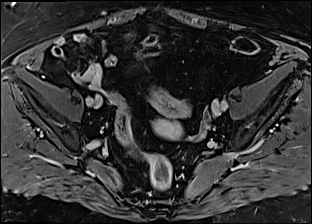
TECHNIQUE: Axial slice of a post-contrast fat-suppressed T1-weighted MRI.
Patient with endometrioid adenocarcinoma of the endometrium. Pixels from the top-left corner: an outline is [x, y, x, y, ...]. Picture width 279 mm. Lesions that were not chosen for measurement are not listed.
FINDINGS: The outer part of the uterus is seen (31 mm in long axis); outline [157, 119, 178, 120, 182, 125, 184, 134, 178, 140, 167, 139, 157, 135, 152, 131, 152, 123].